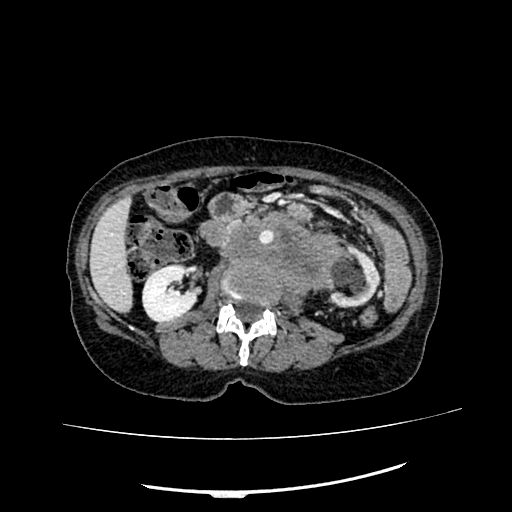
Contrast-enhanced CT, axial slice, soft-tissue window (W 360, L 60).
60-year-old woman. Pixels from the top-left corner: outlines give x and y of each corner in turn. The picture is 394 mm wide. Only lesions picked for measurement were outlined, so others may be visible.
- Retroperitoneal mass: 95 × 55 mm; <outline>277 211 312 230 333 235 346 255 332 264 330 282 326 288 293 293 265 264 226 258 224 246 233 223 243 222 249 217 262 220 268 213</outline>